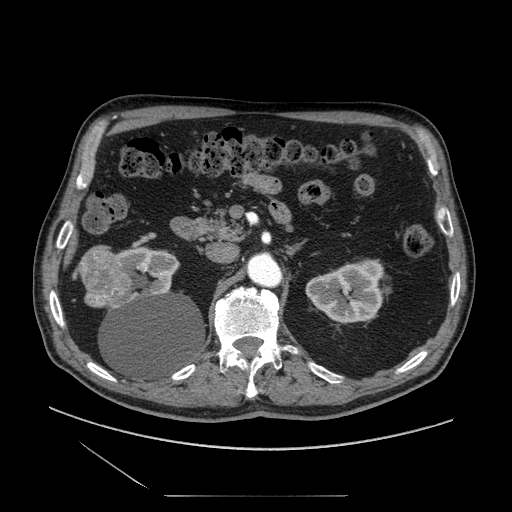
Picture 1: Contrast-enhanced CT (arterial phase), axial slice, soft-tissue window (W 400, L 50).
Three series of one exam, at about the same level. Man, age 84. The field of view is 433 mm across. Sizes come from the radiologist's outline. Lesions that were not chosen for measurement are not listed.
- Tumor in the right kidney: 51 mm in long axis, averaging 75 HU
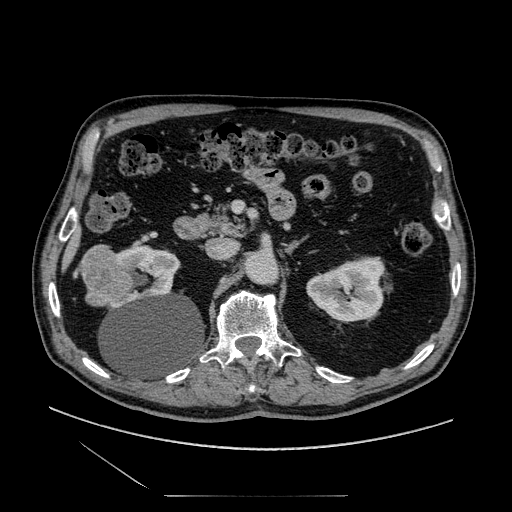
Picture 2: Contrast-enhanced CT (venous phase), axial slice, soft-tissue window (W 350, L 50).
- Tumor in the right kidney: 53 × 46 mm, averaging 70 HU
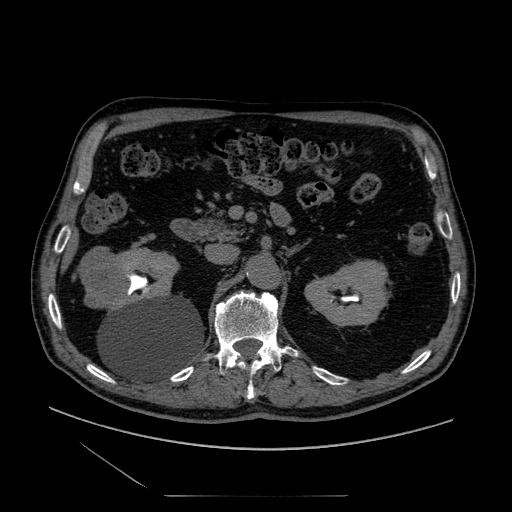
Picture 3: Axial slice of a contrast-enhanced CT (delayed phase), soft-tissue window (W 450, L 110).
- Tumor in the right kidney: 51 × 43 mm, mean 55 HU
Mean attenuation of the tumor in the right kidney: 75 HU on picture 1 (arterial phase), 70 HU on picture 2 (venous phase) and 55 HU on picture 3 (delayed phase).
Tissue diagnosis of the tumor in the right kidney: clear cell renal cell carcinoma.